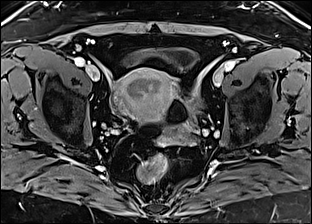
Picture 1: Fat-suppressed T1-weighted MRI, axial slice. 279 mm wide.
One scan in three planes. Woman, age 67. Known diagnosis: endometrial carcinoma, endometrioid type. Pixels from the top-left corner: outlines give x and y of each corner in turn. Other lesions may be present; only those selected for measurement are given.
The picture shows the uterus (wall and tumor together), 55 × 49 mm; <outline>140 68 154 68 173 82 171 101 157 121 136 119 118 107 114 96 119 79 129 72</outline>.
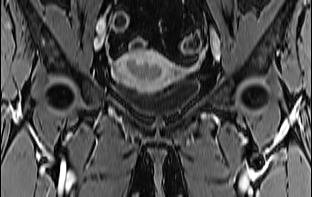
Picture 2: Coronal reformat of a fat-suppressed T1-weighted MRI. 279 mm wide.
The uterus (wall and tumor together) is seen (55 × 42 mm); <outline>136 47 153 49 173 63 174 79 157 93 136 93 121 81 115 65 120 56</outline>.
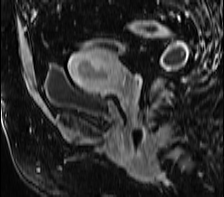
Picture 3: Sagittal reformat of a fat-suppressed T1-weighted MRI. 200 mm wide.
The picture shows the uterus (wall and tumor together), 50 mm in long axis; <outline>83 47 105 47 115 54 123 68 119 80 100 93 85 93 72 80 69 71 68 60 72 54</outline>.
Over the whole scan the uterus (wall and tumor together) measures 55 × 49 mm across and 42 mm from top to bottom, about 53 mL.